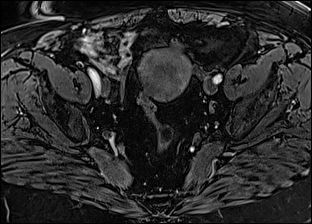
Picture 1: Post-contrast fat-suppressed T1-weighted MRI, axial slice.
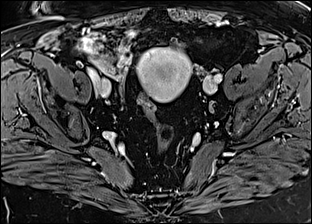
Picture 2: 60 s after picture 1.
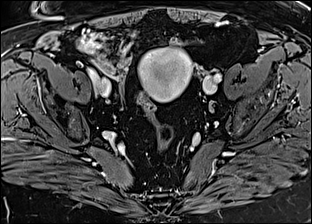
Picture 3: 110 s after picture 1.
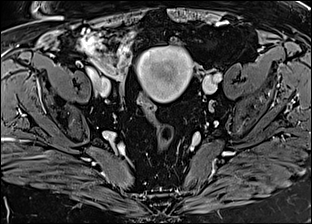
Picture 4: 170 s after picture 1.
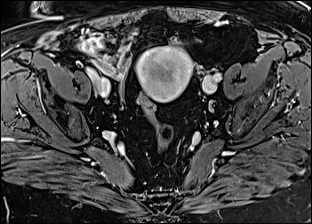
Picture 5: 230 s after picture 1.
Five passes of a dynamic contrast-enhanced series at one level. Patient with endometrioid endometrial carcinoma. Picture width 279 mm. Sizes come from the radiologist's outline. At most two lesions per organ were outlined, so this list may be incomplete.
- Uterus with the tumor inside it: 51 × 48 mm
Signal of the uterus with the tumor inside it, relative to picture 1: 2.3× on picture 2, 2.2× on picture 3, 2.3× on picture 4 and 2.2× on picture 5.